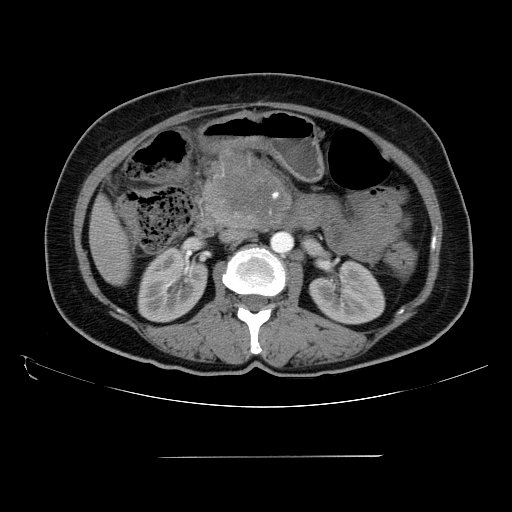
Axial slice of a contrast-enhanced CT, soft-tissue window.
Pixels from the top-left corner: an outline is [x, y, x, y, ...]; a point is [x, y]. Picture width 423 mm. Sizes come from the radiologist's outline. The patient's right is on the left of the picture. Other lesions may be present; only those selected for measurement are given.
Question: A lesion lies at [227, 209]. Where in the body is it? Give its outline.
Answer: Tumor in the head of the pancreas, 75 × 63 mm; outline [232, 150, 254, 157, 284, 184, 290, 194, 291, 204, 280, 222, 264, 228, 222, 225, 212, 220, 208, 211, 208, 194, 221, 152].
The tumor in the head of the pancreas proved to be ductal adenocarcinoma of the pancreas.